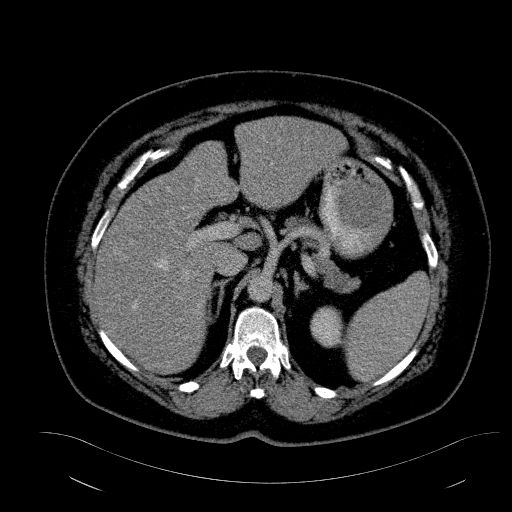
Picture 1: CT, axial slice, soft-tissue window (W 300, L 70).
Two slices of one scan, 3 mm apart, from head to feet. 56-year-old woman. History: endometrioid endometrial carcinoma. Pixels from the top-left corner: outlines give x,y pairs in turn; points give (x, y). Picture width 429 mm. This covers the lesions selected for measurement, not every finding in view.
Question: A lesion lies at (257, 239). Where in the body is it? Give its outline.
Answer: Perihepatic lymph node, 24 × 16 mm; outline (250,232,256,232,261,238,261,245,251,250,239,248,233,241,234,238).
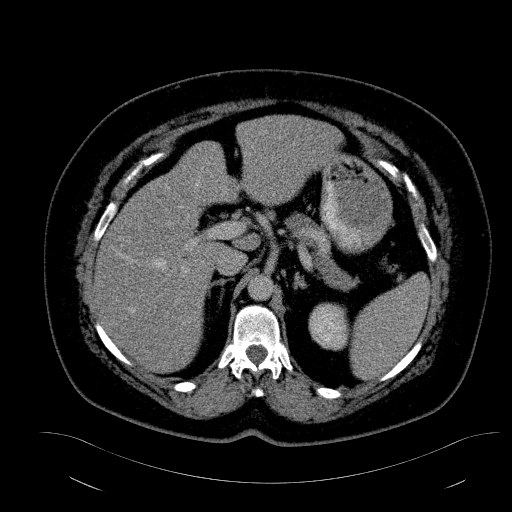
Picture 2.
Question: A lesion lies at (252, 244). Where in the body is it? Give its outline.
Answer: Perihepatic lymph node, 25 × 15 mm; outline (250,233,257,233,260,236,260,244,255,250,240,249,234,246,232,243,232,240,243,236).